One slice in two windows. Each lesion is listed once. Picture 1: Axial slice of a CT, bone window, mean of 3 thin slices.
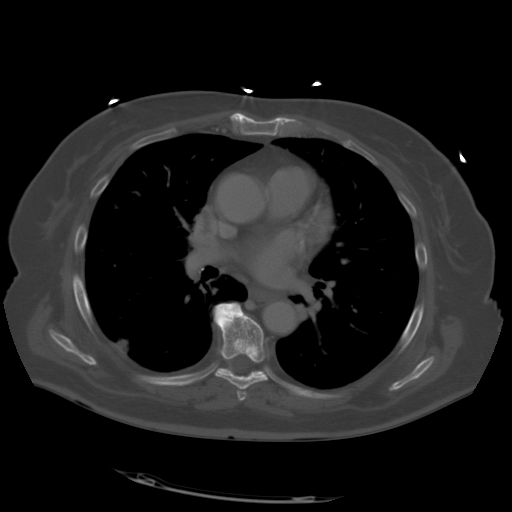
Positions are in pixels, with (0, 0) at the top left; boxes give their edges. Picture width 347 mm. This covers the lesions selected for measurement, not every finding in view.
- Lesion in the spine: 9 × 9 mm; box (left=246, top=345, right=258, bottom=357)
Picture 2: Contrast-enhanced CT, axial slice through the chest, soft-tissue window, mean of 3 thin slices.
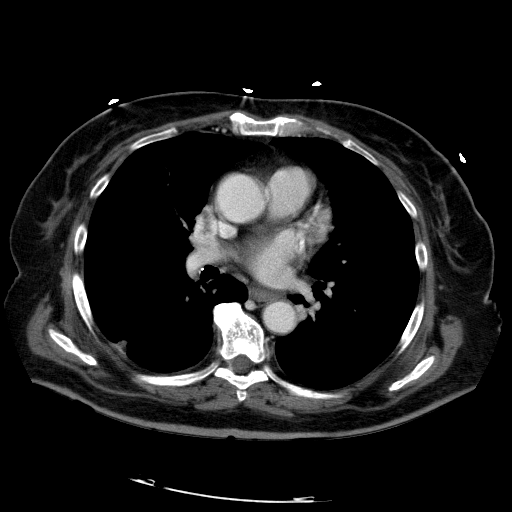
- Outer part of the mediastinal lymph node: 11 × 4 mm; box (left=235, top=274, right=248, bottom=282)